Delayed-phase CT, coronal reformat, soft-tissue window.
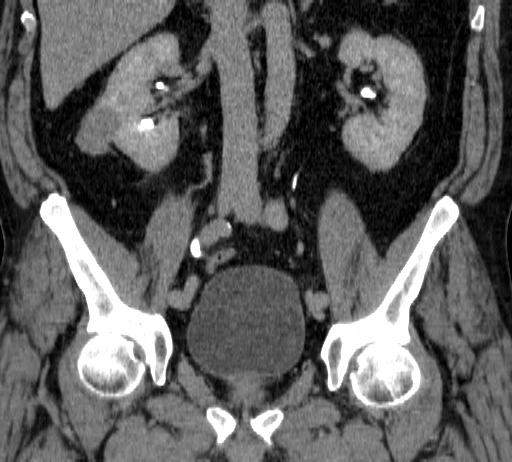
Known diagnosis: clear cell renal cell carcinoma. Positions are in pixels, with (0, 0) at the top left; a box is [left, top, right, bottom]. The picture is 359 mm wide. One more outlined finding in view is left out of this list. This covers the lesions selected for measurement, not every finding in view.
Selected for measurement: Mass in the right kidney: 40 mm in long axis; box [76, 106, 125, 156].